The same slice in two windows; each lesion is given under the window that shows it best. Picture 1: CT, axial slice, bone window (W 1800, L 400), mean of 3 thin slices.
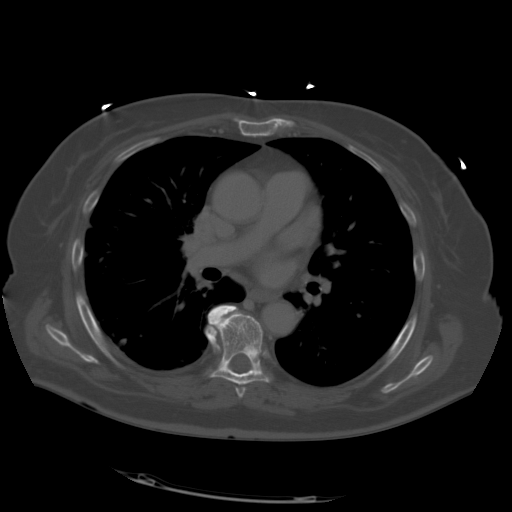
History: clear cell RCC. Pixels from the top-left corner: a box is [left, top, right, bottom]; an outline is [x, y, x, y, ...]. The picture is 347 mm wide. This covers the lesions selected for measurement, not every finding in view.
[{"finding": "lesion in the spine", "details": "9 mm in long axis", "box": "[244, 346, 256, 356]"}]
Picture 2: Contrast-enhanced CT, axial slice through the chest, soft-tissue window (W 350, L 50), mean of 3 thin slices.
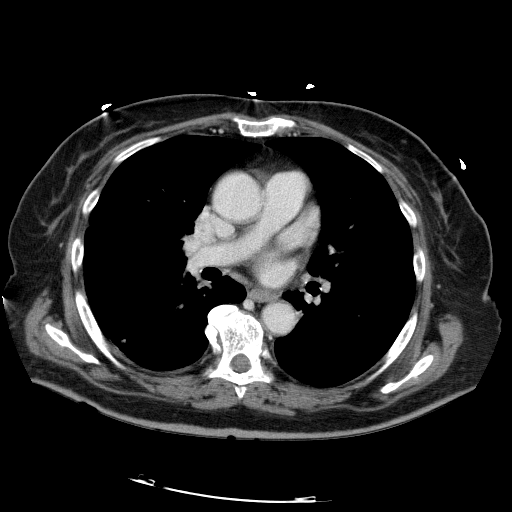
[{"finding": "outer part of the mediastinal lymph node", "details": "15 × 5 mm", "outline": "[229, 274, 240, 274, 246, 277, 249, 283, 245, 284, 231, 277]"}]